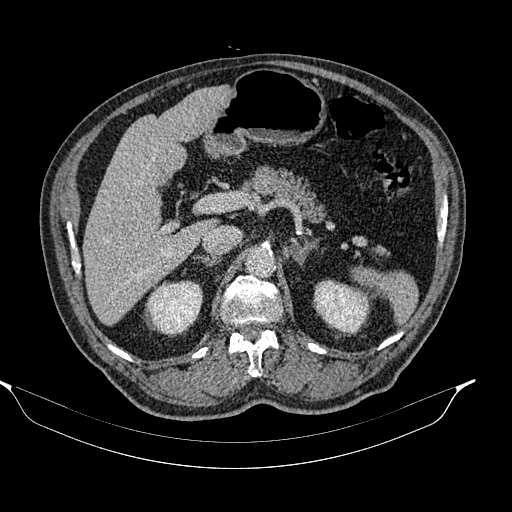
Axial slice of a venous-phase CT, soft-tissue window (W 400, L 40).
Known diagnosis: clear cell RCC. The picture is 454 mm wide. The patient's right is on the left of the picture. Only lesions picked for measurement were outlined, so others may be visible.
Measured lesion:
- Left adrenal lesion: 19 × 13 mm, mean 30 HU